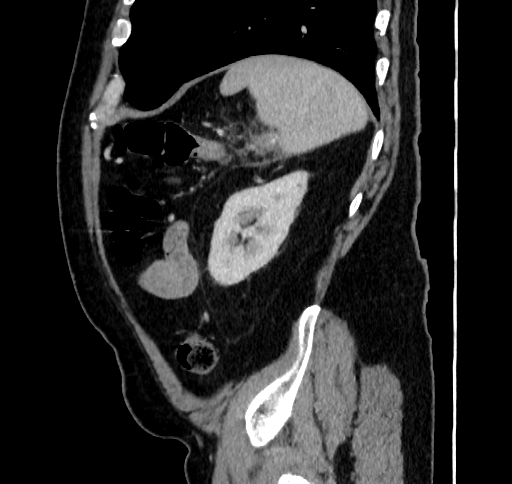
CT, sagittal reformat, soft-tissue window.
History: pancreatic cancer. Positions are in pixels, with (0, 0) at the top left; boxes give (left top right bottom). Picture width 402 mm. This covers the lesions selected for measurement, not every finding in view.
[{"finding": "outlined region in the pancreas", "details": "3.1 cm in long axis", "box": "(248 132 283 149)"}]